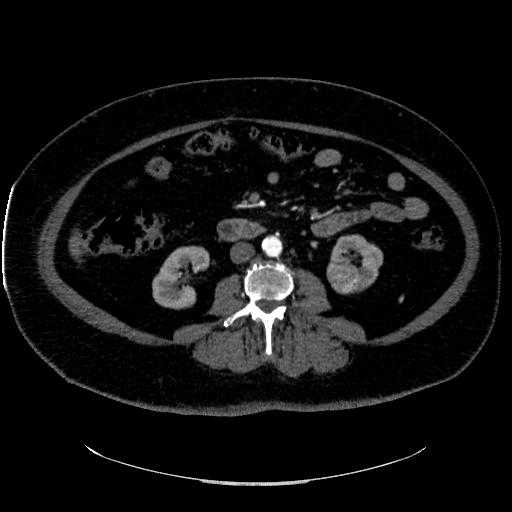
Picture 1: Axial slice of an arterial-phase CT, soft-tissue window (W 400, L 90), mean of 3 thin slices.
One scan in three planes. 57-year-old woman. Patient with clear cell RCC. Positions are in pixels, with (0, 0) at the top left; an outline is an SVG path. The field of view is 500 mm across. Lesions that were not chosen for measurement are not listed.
FINDINGS: Left renal mass: 39 mm in long axis, mean 80 HU; outline M342 256L347 258L358 271L360 280L356 290L351 293H342L331 287L328 280L327 268L331 260L335 257Z.
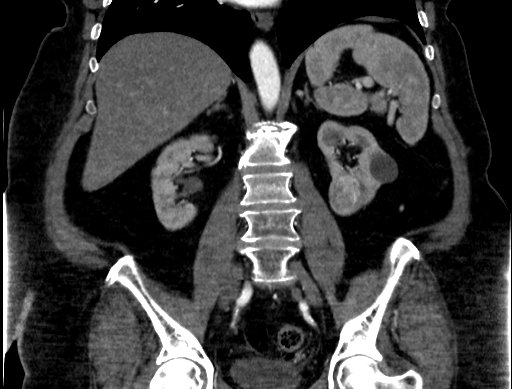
Picture 2: Contrast-enhanced CT (arterial phase), coronal reformat, soft-tissue window (W 400, L 90).
FINDINGS: Left renal mass: 42 × 31 mm, about 90 HU; outline M345 174H351L360 184V196L355 205L357 208L353 210L355 212L351 214H338L335 213L330 205V183L331 180Z.
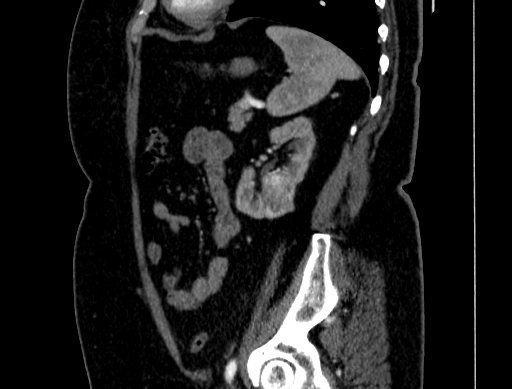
Picture 3: Sagittal reformat of a contrast-enhanced CT (arterial phase), soft-tissue window (W 400, L 90).
FINDINGS: A left renal mass is seen (48 mm in long axis, about 90 HU); outline M268 172L280 174L291 179L295 184L292 198L293 211L272 219H267L260 214L257 203V196L260 194L262 190L260 177L262 174Z.
Over the whole scan the left renal mass measures 39 × 30 mm across and 47 mm from top to bottom, about 30 mL. Its size fits the recorded stage, pT1b.